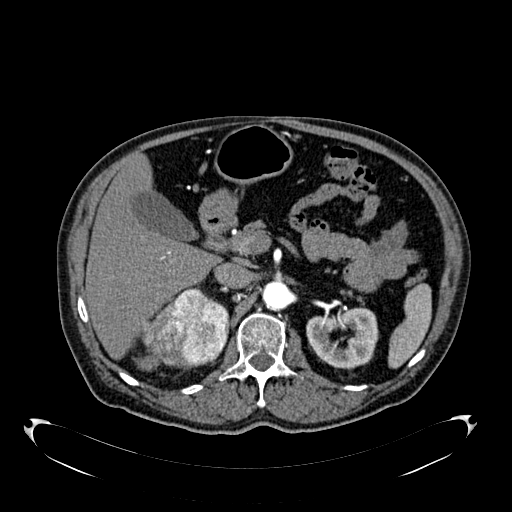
Picture 1: Arterial-phase CT, axial slice, soft-tissue window (W 350, L 50), mean of 3 thin slices. 449 mm wide.
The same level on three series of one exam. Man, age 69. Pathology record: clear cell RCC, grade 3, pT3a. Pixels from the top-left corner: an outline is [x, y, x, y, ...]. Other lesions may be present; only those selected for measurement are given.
Lesions selected for measurement: Right renal mass: 54 × 38 mm, averaging 60 HU; outline [164, 313, 175, 327, 182, 364, 173, 366, 161, 363, 152, 369, 142, 370, 139, 368, 138, 361, 149, 353, 140, 338, 140, 329, 157, 314]. Mass in the right kidney: 67 × 48 mm, about 130 HU; outline [192, 289, 223, 305, 228, 312, 228, 334, 223, 347, 215, 358, 202, 364, 191, 364, 184, 359, 177, 326, 168, 311, 179, 294].
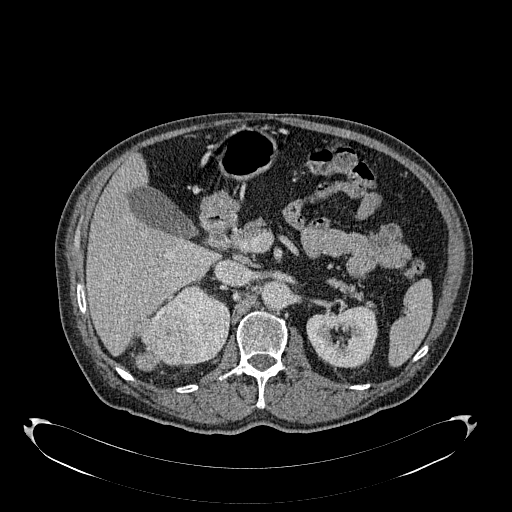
Picture 2: Axial slice of a venous-phase CT, soft-tissue window (W 400, L 40). 449 mm wide.
A right renal mass is seen (67 mm in long axis, averaging 95 HU); outline [169, 303, 177, 303, 181, 309, 183, 332, 192, 360, 177, 364, 159, 361, 150, 369, 139, 369, 135, 361, 145, 352, 141, 333, 143, 325, 161, 308]. The picture shows a mass in the right kidney, 55 × 40 mm, about 125 HU; outline [197, 297, 207, 297, 221, 303, 228, 315, 228, 330, 224, 343, 215, 356, 205, 359, 193, 353, 184, 328, 185, 307].
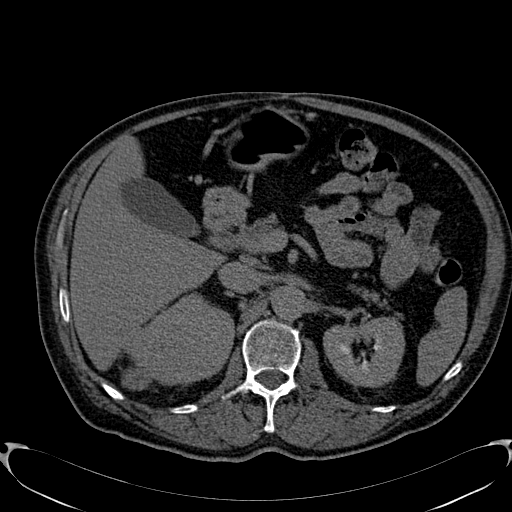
Picture 3: Axial slice of a contrast-enhanced CT (delayed phase), soft-tissue window (W 450, L 110), mean of 3 thin slices. 390 mm wide.
The picture shows a right renal mass, 68 mm in long axis, averaging 55 HU; outline [158, 314, 174, 316, 180, 326, 185, 349, 182, 380, 176, 384, 166, 385, 153, 377, 142, 389, 124, 389, 120, 384, 120, 376, 133, 362, 127, 351, 128, 339]. A mass in the right kidney is seen (58 × 42 mm, about 65 HU); outline [207, 305, 227, 313, 232, 322, 233, 337, 227, 358, 218, 373, 207, 378, 192, 379, 187, 375, 187, 339, 181, 320, 194, 307].
The mass in the right kidney measures 130 HU on picture 1 (arterial phase), 125 HU on picture 2 (venous phase) and 65 HU on picture 3 (delayed phase).